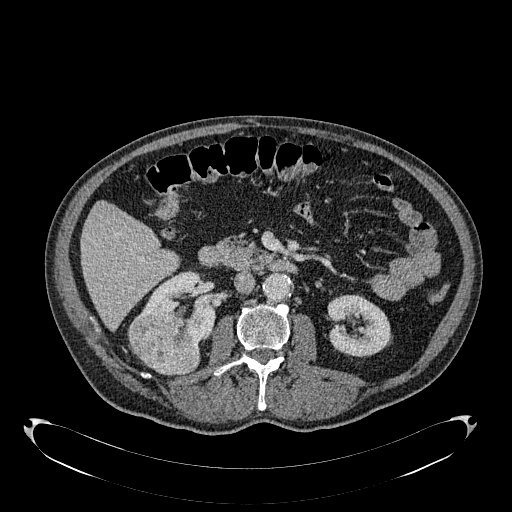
Picture 1: Axial slice of a contrast-enhanced CT (venous phase), soft-tissue window (W 400, L 40).
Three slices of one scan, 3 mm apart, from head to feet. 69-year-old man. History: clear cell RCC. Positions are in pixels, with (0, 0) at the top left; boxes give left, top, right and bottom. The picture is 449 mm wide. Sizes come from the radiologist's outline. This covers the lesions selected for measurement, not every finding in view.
FINDINGS: A right renal mass is seen (67 mm in long axis); <box>129 312 197 373</box>.
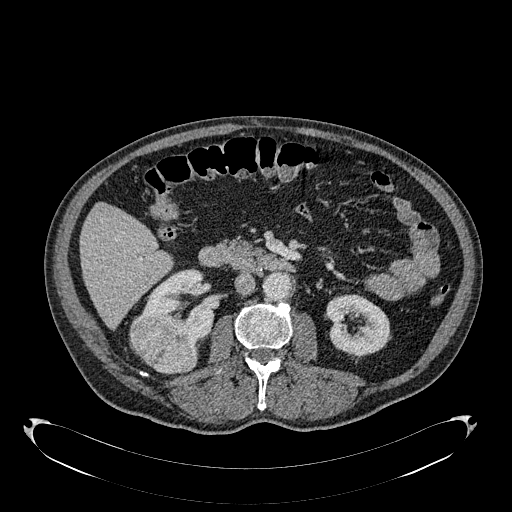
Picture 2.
FINDINGS: The picture shows a right renal mass, 66 mm in long axis; <box>131 314 195 372</box>.
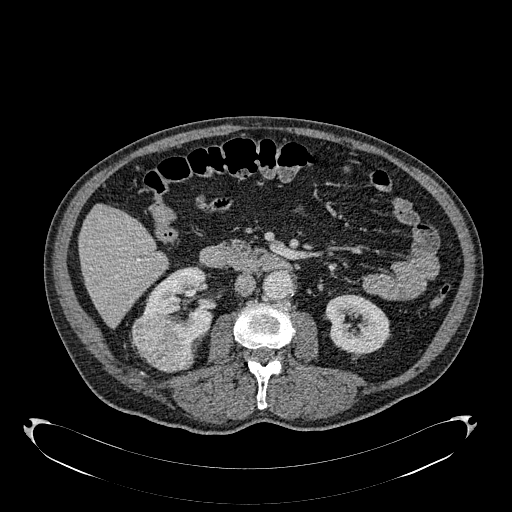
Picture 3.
FINDINGS: The picture shows a right renal mass, 62 × 44 mm; <box>132 314 193 371</box>.